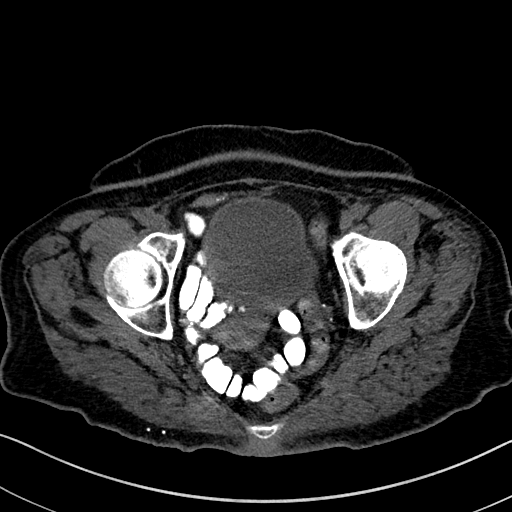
Picture 1: CT, axial slice, soft-tissue window (W 450, L 110).
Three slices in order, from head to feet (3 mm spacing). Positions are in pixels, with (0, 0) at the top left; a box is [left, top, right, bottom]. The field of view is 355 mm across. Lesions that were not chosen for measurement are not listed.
- Tumor-bearing uterus: 4.2 × 2.4 cm, averaging 60 HU; box [209, 318, 268, 351]
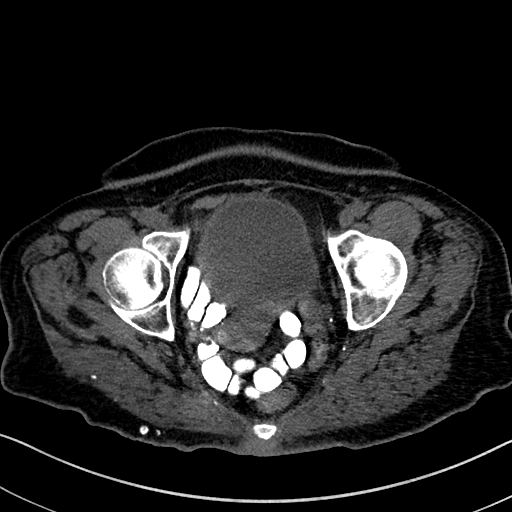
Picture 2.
- Tumor-bearing uterus: 4.3 × 2.7 cm, about 60 HU; box [211, 315, 272, 352]
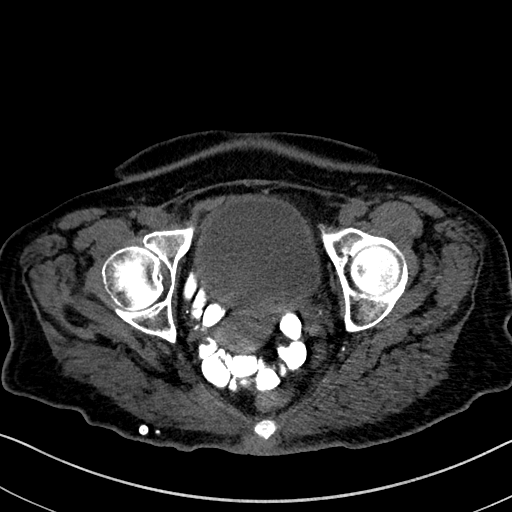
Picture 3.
- Tumor-bearing uterus: 4.5 × 3.0 cm, mean 65 HU; box [213, 311, 276, 353]
Tissue diagnosis of the tumor in the uterus: endometrioid adenocarcinoma of the endometrium.